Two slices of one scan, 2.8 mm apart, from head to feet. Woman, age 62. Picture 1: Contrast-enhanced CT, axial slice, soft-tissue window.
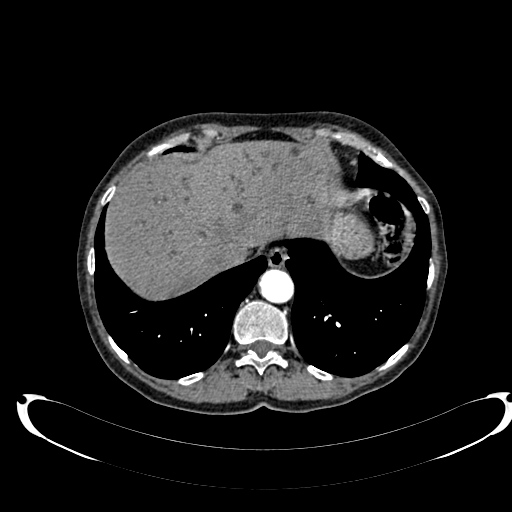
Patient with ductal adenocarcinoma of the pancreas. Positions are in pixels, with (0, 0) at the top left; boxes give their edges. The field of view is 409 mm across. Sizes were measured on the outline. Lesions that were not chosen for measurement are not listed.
[{"finding": "hepatic lesion", "details": "12 × 11 mm", "box": "(left=230, top=201, right=243, bottom=213)"}]
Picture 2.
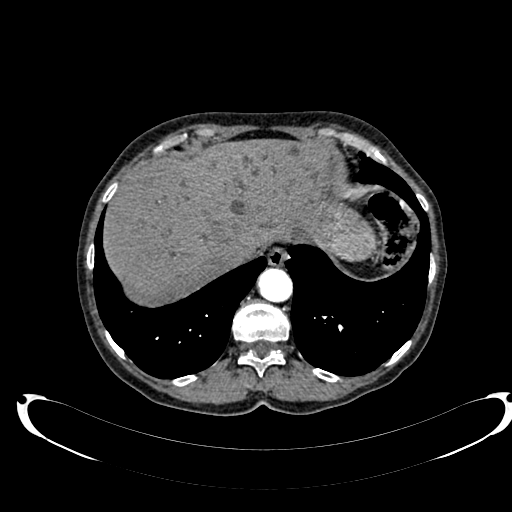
[{"finding": "hepatic lesion", "details": "14 × 14 mm", "box": "(left=229, top=199, right=245, bottom=215)"}]